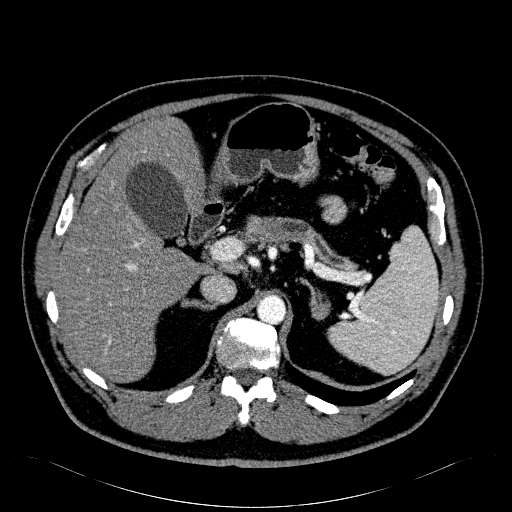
Picture 1: Axial slice of a contrast-enhanced CT, soft-tissue window (W 300, L 70).
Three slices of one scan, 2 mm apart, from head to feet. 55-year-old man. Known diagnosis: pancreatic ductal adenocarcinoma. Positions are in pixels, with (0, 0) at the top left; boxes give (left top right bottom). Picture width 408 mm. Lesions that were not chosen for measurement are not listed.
Selected for measurement: The picture shows a pancreatic body mass, 44 mm in long axis; box (255 217 310 243).
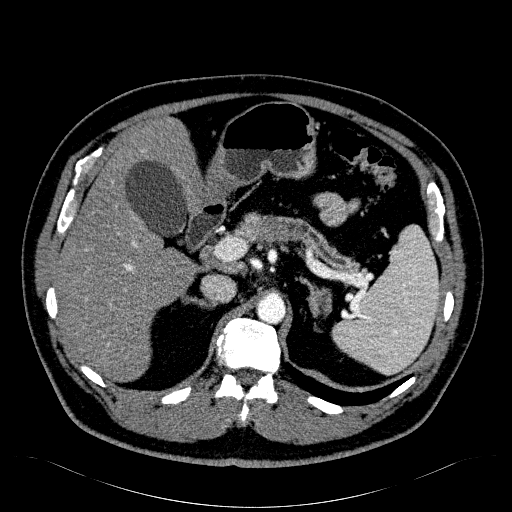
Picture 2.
The picture shows a pancreatic body mass, 45 × 19 mm; box (255 218 311 242).
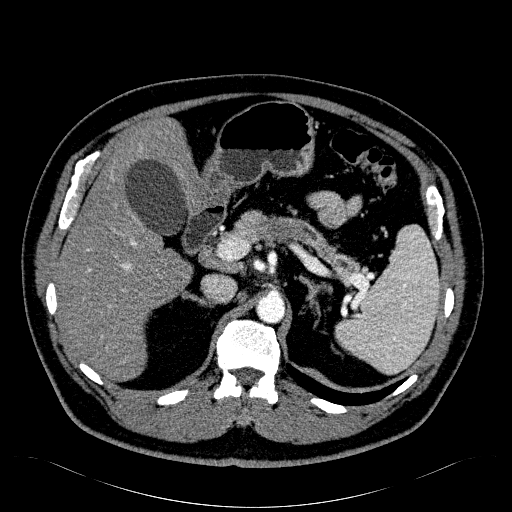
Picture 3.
A pancreatic body mass is seen (47 × 19 mm); box (255 217 313 242).